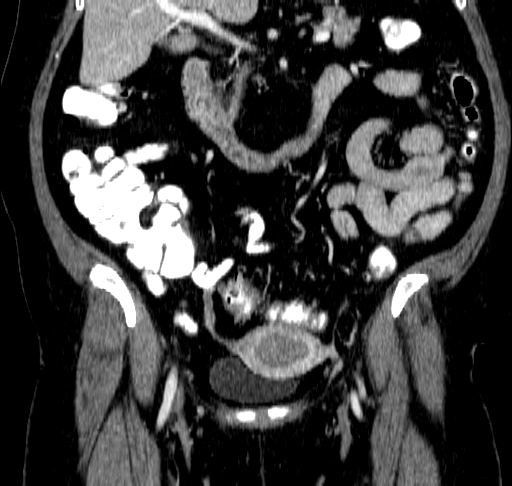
Coronal reformat of a contrast-enhanced CT, soft-tissue window.
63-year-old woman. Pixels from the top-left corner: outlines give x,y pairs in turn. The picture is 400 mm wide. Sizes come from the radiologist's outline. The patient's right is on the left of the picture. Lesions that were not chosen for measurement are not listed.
Region outlined for the tumor in the uterus: outline (261,333,291,333,298,338,305,339,312,347,310,357,294,365,297,369,271,370,255,360,251,349).
Pathology of the tumor in the uterus: endometrial carcinoma, endometrioid type.